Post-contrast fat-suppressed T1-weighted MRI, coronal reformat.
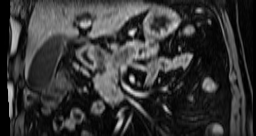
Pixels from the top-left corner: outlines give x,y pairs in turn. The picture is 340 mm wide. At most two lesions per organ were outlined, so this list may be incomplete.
The picture shows a pancreatic head mass, 38 × 24 mm; outline (113,49,133,49,129,53,125,63,114,67,110,65,109,62,113,55).
Tissue diagnosis of the pancreatic head mass: pancreatic ductal adenocarcinoma.